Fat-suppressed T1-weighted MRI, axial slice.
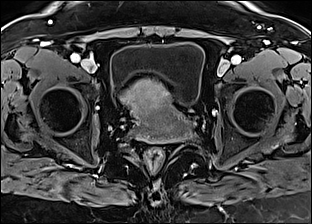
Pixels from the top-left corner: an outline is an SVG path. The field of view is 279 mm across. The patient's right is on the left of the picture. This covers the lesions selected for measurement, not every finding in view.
[{"finding": "uterus", "details": "36 × 30 mm", "outline": "M144 78L157 81L164 87L166 92V100L163 105L156 110L148 112L136 109L132 107L127 99V93L130 84L133 81L138 79Z"}]